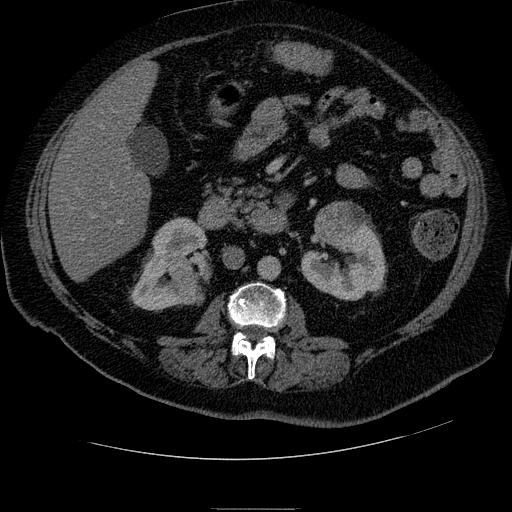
Picture 1: Contrast-enhanced CT, axial slice, soft-tissue window.
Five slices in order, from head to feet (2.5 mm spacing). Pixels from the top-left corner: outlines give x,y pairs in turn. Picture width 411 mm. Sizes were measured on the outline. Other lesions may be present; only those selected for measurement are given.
Selected for measurement: A right renal mass is seen (4.0 × 2.9 cm); outline (185,264,192,267,204,296,202,304,176,304,171,302,166,291,170,282,169,270,171,265).
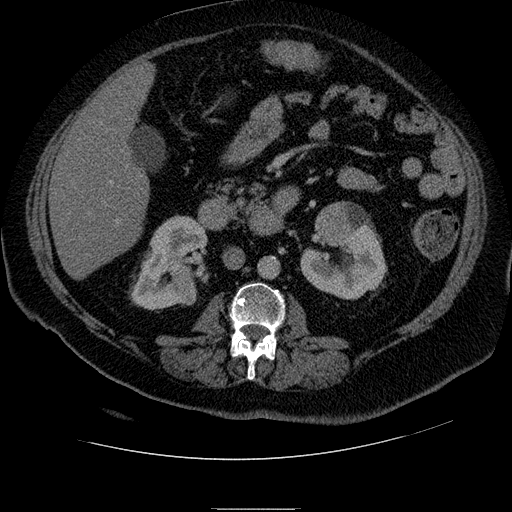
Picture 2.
The picture shows a right renal mass, 3.6 × 2.4 cm; outline (178,263,184,265,191,273,196,294,194,302,191,304,175,302,168,294,167,286,171,280,169,270,170,266).
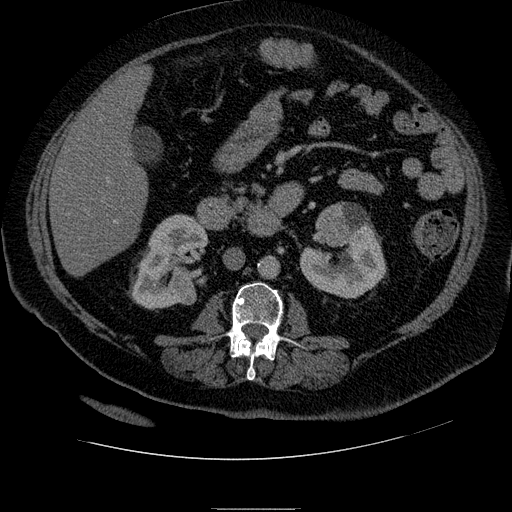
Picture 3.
A right renal mass is seen (3.2 × 2.2 cm); outline (175,267,184,267,190,271,194,285,195,298,194,302,190,304,185,304,176,302,170,295,168,291,168,284,172,277,173,269).
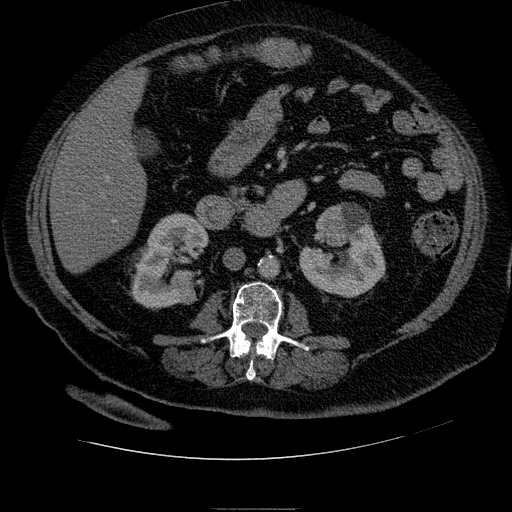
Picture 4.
Outer part of the right renal mass: 2.9 cm in long axis; outline (179,270,189,271,191,274,193,282,195,299,192,303,188,304,182,303,176,300,173,295,171,288,171,280,173,274).
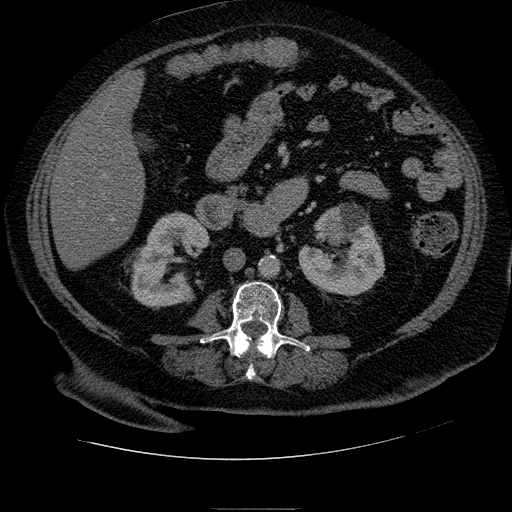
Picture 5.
The edge of the right renal mass is seen (2.6 × 1.2 cm); outline (177,273,181,273,183,274,186,282,194,293,195,297,193,300,187,301,179,297,176,281).
Pathology of the right renal mass: renal cell carcinoma of the clear cell type.